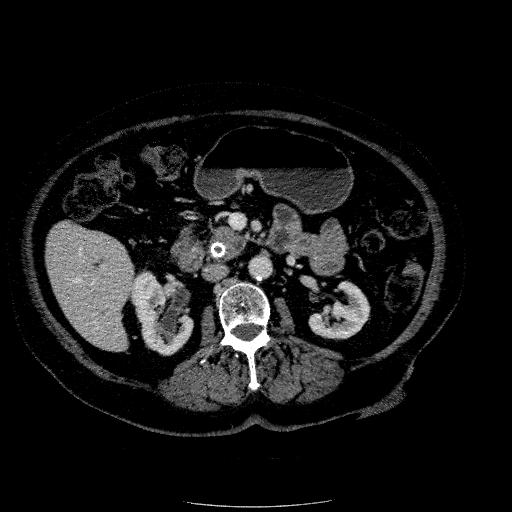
Picture 1: Contrast-enhanced CT, axial slice, soft-tissue window (W 300, L 70).
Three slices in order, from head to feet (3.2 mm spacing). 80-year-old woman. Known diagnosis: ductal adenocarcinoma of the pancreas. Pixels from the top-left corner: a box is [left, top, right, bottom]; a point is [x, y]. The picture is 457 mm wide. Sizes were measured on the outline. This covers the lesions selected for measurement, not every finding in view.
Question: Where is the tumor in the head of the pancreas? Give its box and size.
Answer: Box [233, 240, 245, 252], 1.4 cm in long axis.
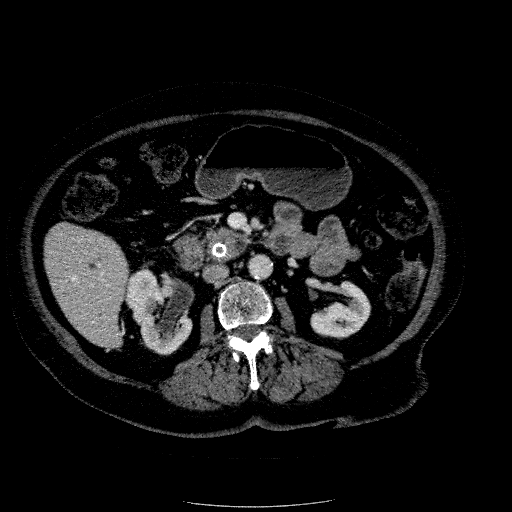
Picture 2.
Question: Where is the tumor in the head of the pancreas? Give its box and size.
Answer: Box [231, 238, 248, 252], 1.7 cm in long axis.
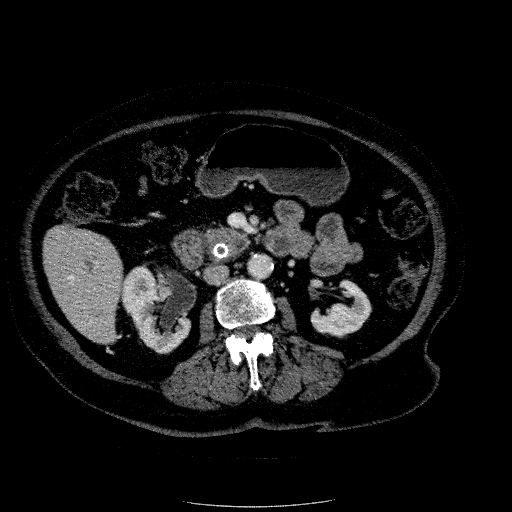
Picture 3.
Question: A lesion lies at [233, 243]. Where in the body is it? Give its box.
Answer: Tumor in the head of the pancreas, 1.7 × 1.2 cm; box [228, 237, 246, 249].